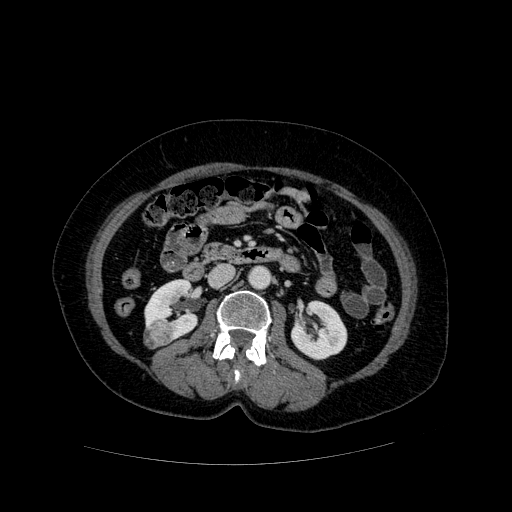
Picture 1: Contrast-enhanced CT (venous phase), axial slice, soft-tissue window (W 400, L 90).
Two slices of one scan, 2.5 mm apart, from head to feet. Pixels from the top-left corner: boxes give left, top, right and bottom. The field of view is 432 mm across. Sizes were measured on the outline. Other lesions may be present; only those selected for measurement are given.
[{"finding": "lesion in the right kidney", "details": "29 × 22 mm, mean 110 HU", "box": "<box>144 319 173 348</box>"}]
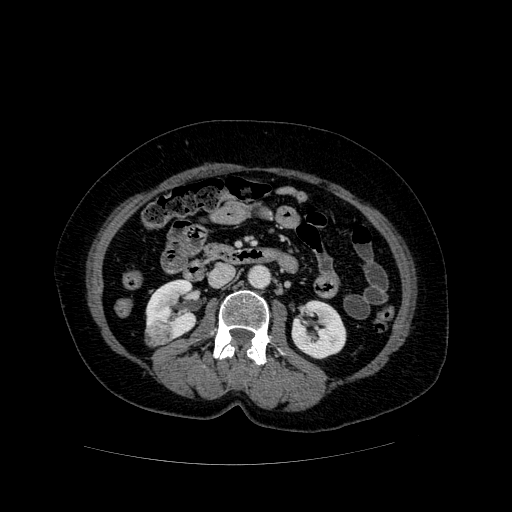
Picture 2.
[{"finding": "lesion in the right kidney", "details": "26 × 22 mm, mean 110 HU", "box": "<box>145 320 172 346</box>"}]